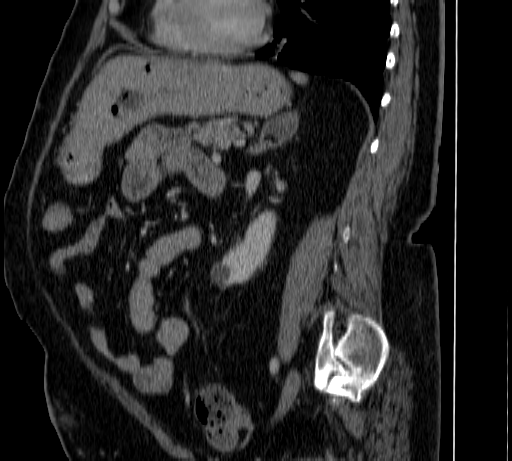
Contrast-enhanced CT, sagittal reformat, soft-tissue window (W 450, L 110).
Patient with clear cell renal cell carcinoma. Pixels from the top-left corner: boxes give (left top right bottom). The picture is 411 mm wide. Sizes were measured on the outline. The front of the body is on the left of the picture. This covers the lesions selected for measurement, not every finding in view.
[{"finding": "left adrenal mass", "details": "39 × 25 mm, averaging 20 HU", "box": "(261 109 298 149)"}]